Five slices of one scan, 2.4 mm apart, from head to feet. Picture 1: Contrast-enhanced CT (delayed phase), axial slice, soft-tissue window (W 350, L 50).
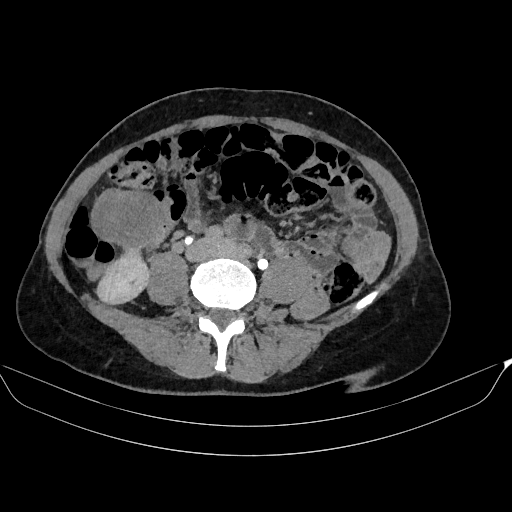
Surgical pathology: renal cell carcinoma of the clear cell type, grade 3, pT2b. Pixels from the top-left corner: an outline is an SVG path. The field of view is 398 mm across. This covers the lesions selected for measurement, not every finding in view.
The picture shows a right renal mass, 56 × 50 mm, mean 35 HU; outline M111 189L141 192L158 201L160 209L159 225L154 238L139 247H131L99 237L91 224V213L96 198Z.
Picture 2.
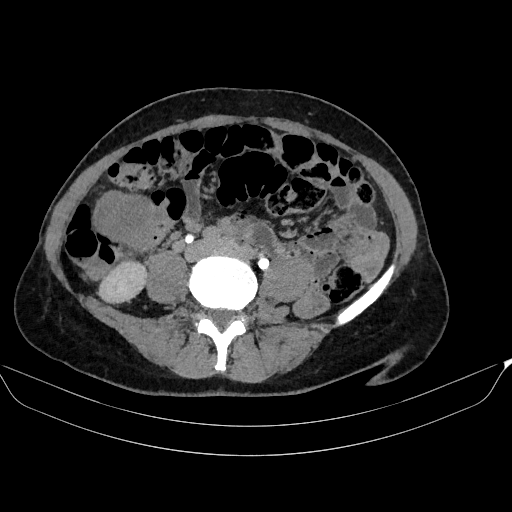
Right renal mass: 51 mm in long axis, mean 35 HU; outline M115 191L139 195L153 204L157 213V225L146 243L138 247L103 234L96 227L94 210L98 199L106 193Z.
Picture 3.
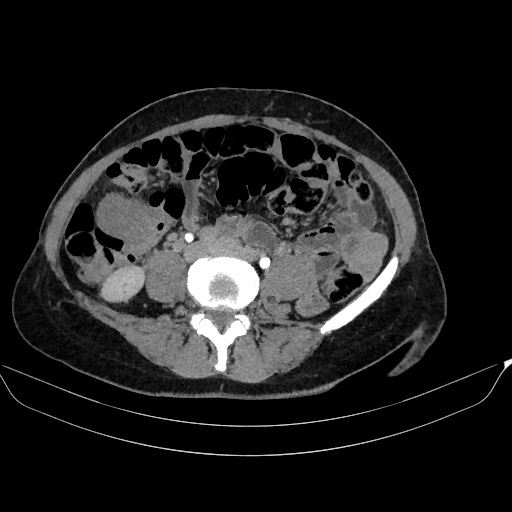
The edge of the right renal mass is seen (48 × 31 mm); outline M114 193L144 204L154 214L153 231L147 237L136 241L126 240L105 232L97 222V208L101 199Z.
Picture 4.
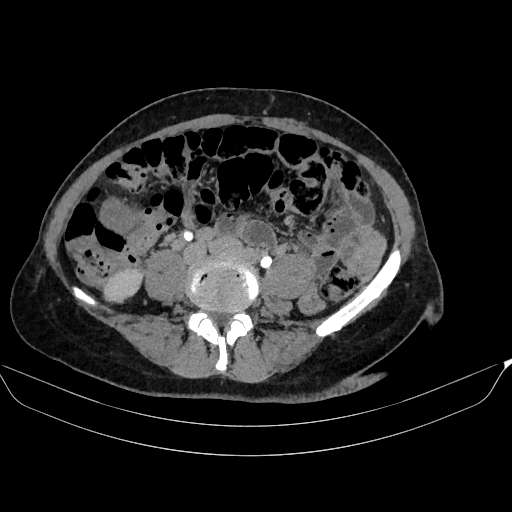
Edge of the right renal mass: 32 × 23 mm; outline M112 198L118 200L135 209L139 217L136 227L127 232H119L105 226L101 220L100 212L103 204L107 199Z.
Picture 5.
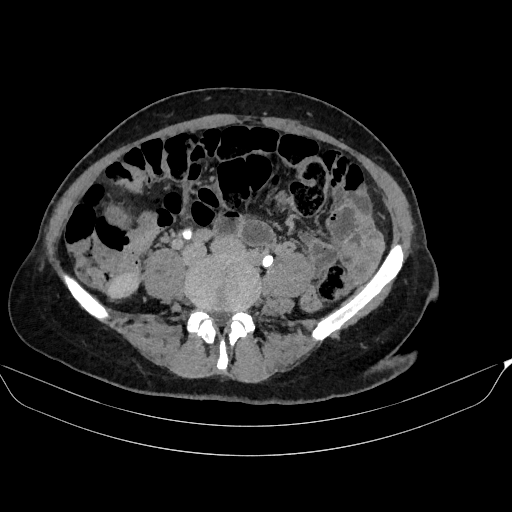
The edge of the right renal mass is seen (19 × 14 mm); outline M110 205L116 206L125 212L127 219L124 225H116L106 218L105 212Z.